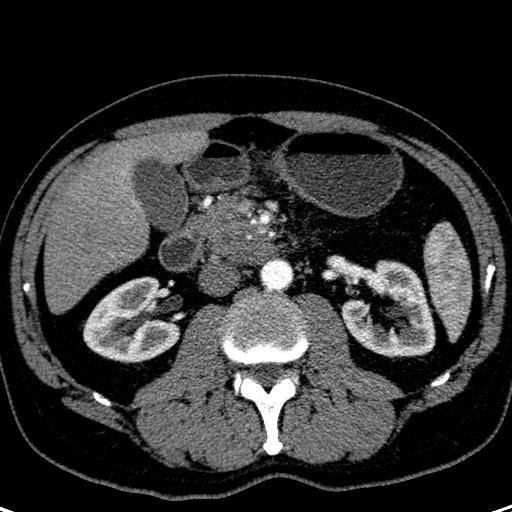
Picture 1: Arterial-phase CT, axial slice, soft-tissue window (W 300, L 70), mean of 5 thin slices.
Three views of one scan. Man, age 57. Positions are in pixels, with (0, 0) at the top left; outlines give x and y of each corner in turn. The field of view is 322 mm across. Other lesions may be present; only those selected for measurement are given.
FINDINGS: The picture shows a mass in the head of the pancreas, 53 mm in long axis, averaging 50 HU; <outline>224 194 236 194 252 200 252 219 257 229 279 244 276 255 263 261 236 262 216 254 206 240 203 227 211 201</outline>.
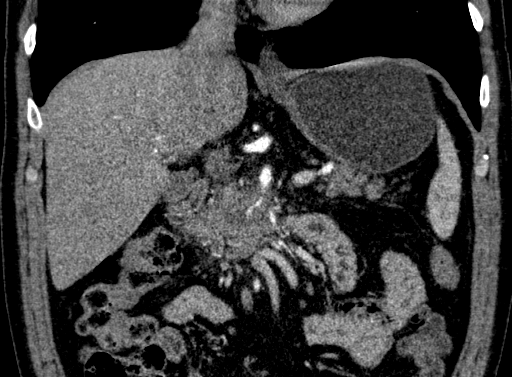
Picture 2: Coronal reformat of an arterial-phase CT, soft-tissue window (W 300, L 70).
FINDINGS: A mass in the head of the pancreas is seen (54 × 43 mm, averaging 50 HU); <outline>237 189 253 199 268 200 264 204 273 210 266 213 270 224 266 234 274 236 256 254 246 258 226 258 226 252 201 238 203 236 201 231 195 228 197 227 190 219 199 219 207 211 207 205 215 200 212 197 217 190</outline>.
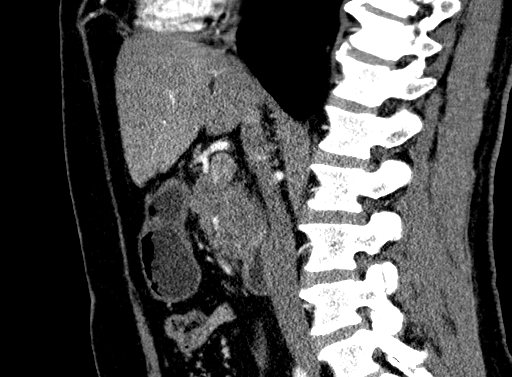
Picture 3: Sagittal reformat of a contrast-enhanced CT (arterial phase), soft-tissue window (W 300, L 70).
FINDINGS: The picture shows a mass in the head of the pancreas, 59 × 34 mm, about 50 HU; <outline>197 177 210 177 239 190 262 212 265 221 265 235 247 247 245 255 242 256 244 258 230 258 222 254 218 240 219 238 211 235 222 226 219 225 218 220 210 220 193 211 196 209 197 203 193 196 195 194 192 187</outline>.
Over the whole scan the mass in the head of the pancreas measures 55 × 40 mm across and 52 mm from top to bottom, about 41 mL.
IMPRESSION: The mass in the head of the pancreas proved to be ductal adenocarcinoma of the pancreas.